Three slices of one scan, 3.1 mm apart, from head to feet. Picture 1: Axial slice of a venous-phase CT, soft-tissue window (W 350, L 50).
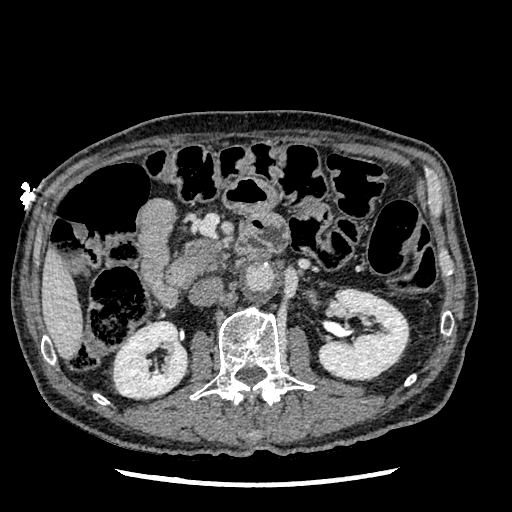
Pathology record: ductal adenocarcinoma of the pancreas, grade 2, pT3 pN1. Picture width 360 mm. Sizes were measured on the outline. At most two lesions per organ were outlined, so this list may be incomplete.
- Pancreatic head mass: 26 × 24 mm
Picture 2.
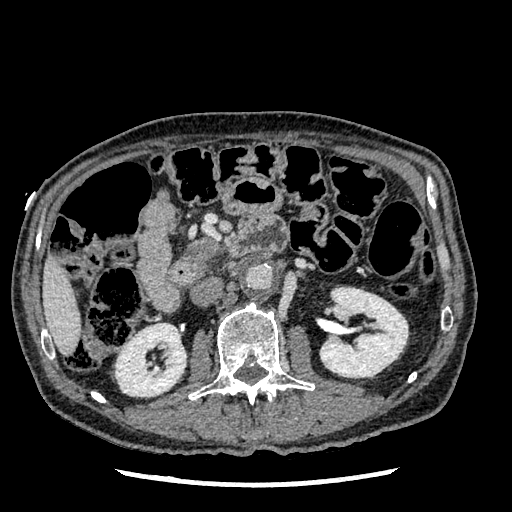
- Pancreatic head mass: 21 × 15 mm
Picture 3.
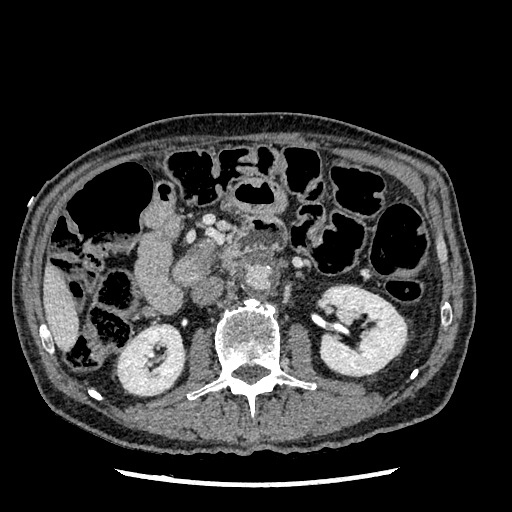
- Outer part of the pancreatic head mass: 15 mm in long axis